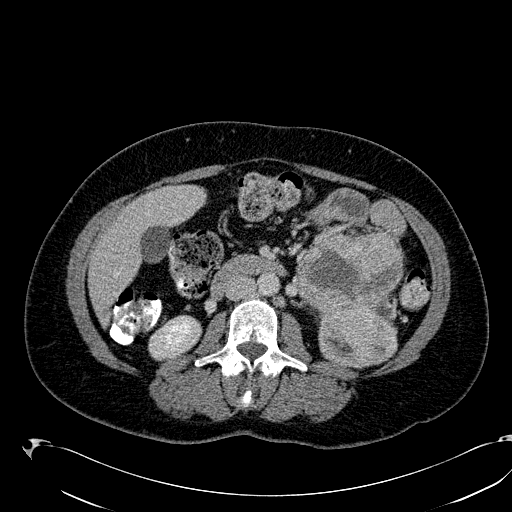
Picture 1: Axial slice of a CT, soft-tissue window (W 360, L 60).
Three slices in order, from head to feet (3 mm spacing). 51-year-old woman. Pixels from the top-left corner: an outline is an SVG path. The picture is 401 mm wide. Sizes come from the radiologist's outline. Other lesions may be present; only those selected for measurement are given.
[{"finding": "tumor in the left kidney", "details": "108 × 86 mm, averaging 80 HU", "outline": "M338 233L350 237L372 233L383 234L397 244L403 259L400 279L390 291L381 310L395 334L397 347L391 356L365 366L357 365L353 359L352 346L328 337L324 329L322 314L302 298L299 291L298 270L300 262L321 238L329 234Z"}]
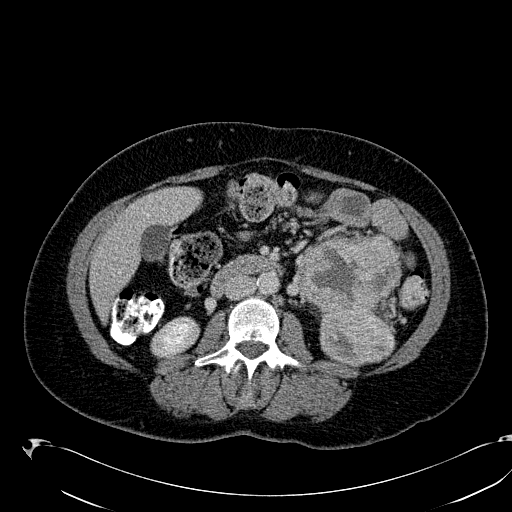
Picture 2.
[{"finding": "tumor in the left kidney", "details": "103 mm in long axis, averaging 85 HU", "outline": "M384 236L392 243L399 256L398 280L377 302L374 311L390 328L394 344L390 353L372 362L359 360L354 342L327 323L324 312L301 294L300 273L305 258L318 244L336 237L352 240Z"}]
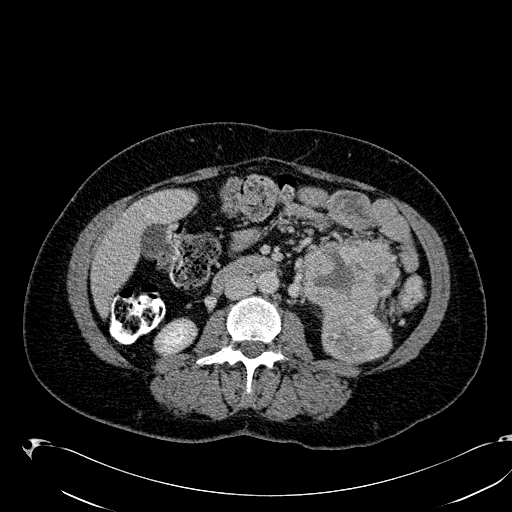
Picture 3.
[{"finding": "tumor in the left kidney", "details": "99 × 75 mm, about 85 HU", "outline": "M377 240L396 258L397 279L376 303L373 311L376 318L390 332L392 344L387 352L375 359L363 358L349 334L324 308L306 295L305 263L309 254L321 246Z"}]
Pathology of the tumor in the left kidney: clear cell RCC.